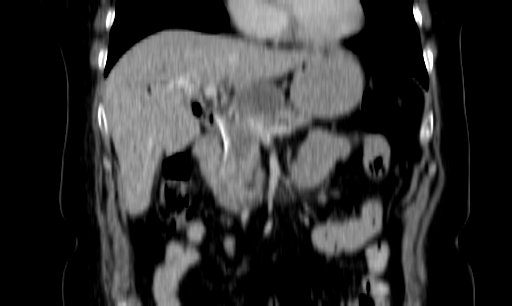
Coronal reformat of a contrast-enhanced CT, soft-tissue window (W 300, L 70).
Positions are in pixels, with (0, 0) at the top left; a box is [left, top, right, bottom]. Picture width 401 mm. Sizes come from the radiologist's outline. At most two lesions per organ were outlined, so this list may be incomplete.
[{"finding": "lesion in the pancreas", "details": "4.0 × 2.6 cm", "box": "[224, 122, 257, 171]"}, {"finding": "peripancreatic lymph node", "details": "3.0 cm in short axis", "box": "[231, 77, 284, 118]"}]